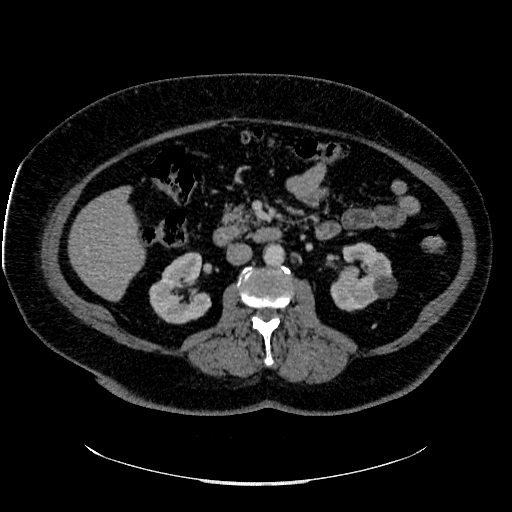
Picture 1: Axial slice of a contrast-enhanced CT (venous phase), soft-tissue window (W 360, L 60).
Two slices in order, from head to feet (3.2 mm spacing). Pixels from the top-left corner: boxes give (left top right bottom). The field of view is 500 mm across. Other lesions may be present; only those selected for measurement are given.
Selected for measurement:
- Outer part of the left renal mass: 19 × 14 mm; box (338 281 353 296)
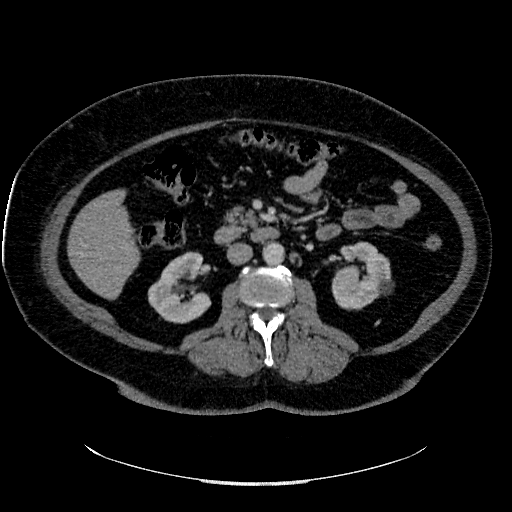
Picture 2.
- Left renal mass: 27 × 21 mm, about 80 HU; box (334 274 356 298)
Pathology of the left renal mass: clear cell RCC.